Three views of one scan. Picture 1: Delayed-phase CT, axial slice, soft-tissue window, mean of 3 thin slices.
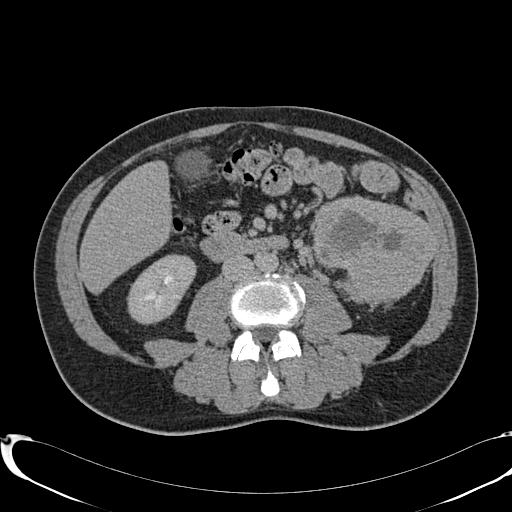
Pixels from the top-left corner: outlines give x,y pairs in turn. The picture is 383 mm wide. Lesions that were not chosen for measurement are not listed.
- Region outlined for the tumor in the left kidney: 93 mm in long axis; outline (339,198,360,198,397,206,425,219,435,236,435,251,426,272,409,290,395,298,379,302,359,300,353,292,348,271,343,265,326,266,316,258,315,220,324,204)
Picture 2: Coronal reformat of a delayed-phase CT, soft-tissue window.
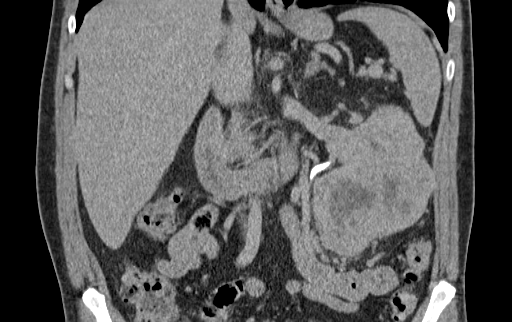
- Region outlined for the tumor in the left kidney: 112 × 76 mm; outline (384,120,408,124,420,136,424,147,424,154,421,155,434,174,435,183,427,196,421,214,412,225,401,230,394,231,394,233,380,242,380,245,356,256,343,257,333,253,322,245,323,239,317,231,319,226,312,211,315,180,341,166,343,160,337,158,346,143,355,138,356,130,363,130)
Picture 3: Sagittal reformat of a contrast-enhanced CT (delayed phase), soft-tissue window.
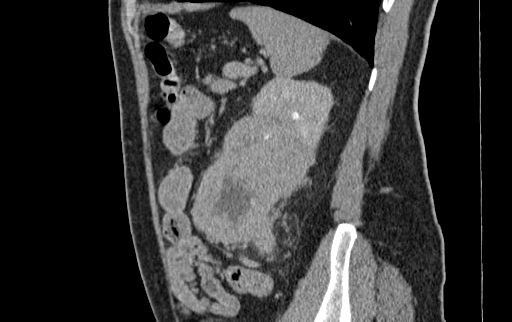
- Region outlined for the tumor in the left kidney: 106 × 82 mm; outline (259,123,300,134,305,149,314,153,304,182,296,184,289,193,276,201,273,210,269,211,268,221,272,228,270,241,274,243,269,250,271,251,269,253,260,253,248,248,230,248,207,237,195,227,192,222,193,214,190,209,195,205,193,198,200,187,200,175,220,151,226,132)
In three dimensions the region outlined for the tumor in the left kidney is 95 × 76 × 106 mm (long axis, short axis, height), with a volume near 340 mL.
Pathology of the tumor in the left kidney: renal cell carcinoma of the clear cell type.